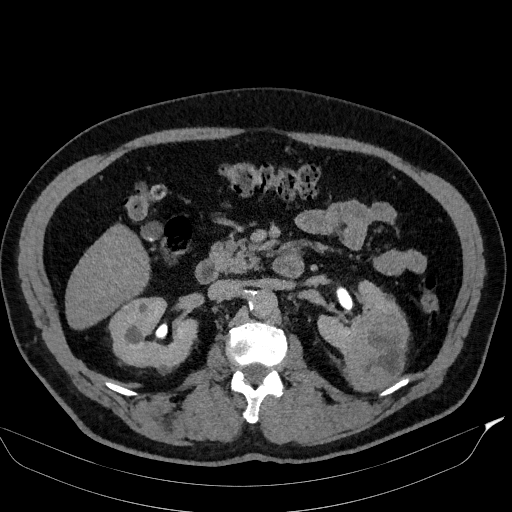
TECHNIQUE: Delayed-phase CT, axial slice, soft-tissue window.
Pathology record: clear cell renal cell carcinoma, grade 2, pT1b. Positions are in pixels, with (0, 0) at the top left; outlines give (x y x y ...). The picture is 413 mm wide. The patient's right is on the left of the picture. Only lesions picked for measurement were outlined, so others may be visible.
FINDINGS: A left renal mass is seen (77 × 53 mm); outline (388 301 399 309 407 325 408 337 403 367 386 385 369 391 356 390 351 385 345 369 344 334 355 318 377 302).